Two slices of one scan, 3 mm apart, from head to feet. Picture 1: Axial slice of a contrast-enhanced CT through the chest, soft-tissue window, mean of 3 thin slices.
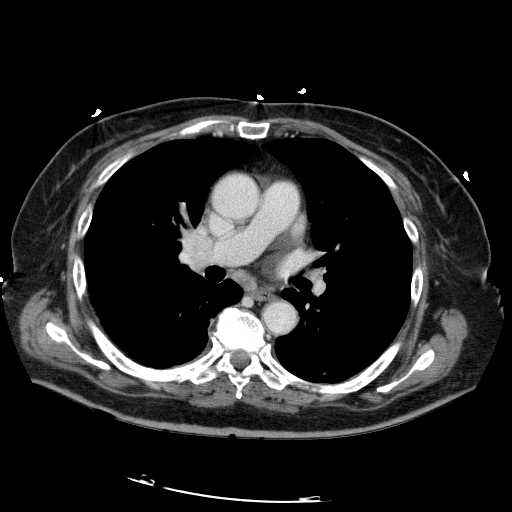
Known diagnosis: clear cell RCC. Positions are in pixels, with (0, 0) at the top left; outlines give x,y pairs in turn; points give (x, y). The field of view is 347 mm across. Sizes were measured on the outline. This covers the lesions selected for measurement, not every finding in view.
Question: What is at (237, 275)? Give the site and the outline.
Answer: Mediastinal lymph node, 2.0 × 0.9 cm; outline (238,269,245,271,253,278,256,285,255,288,250,290,246,290,232,278,231,275,231,273,234,270).
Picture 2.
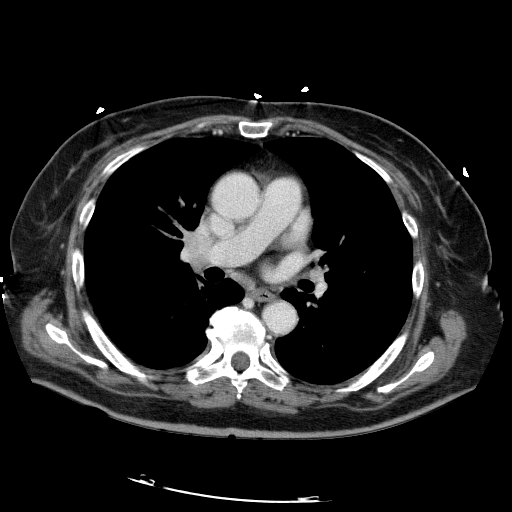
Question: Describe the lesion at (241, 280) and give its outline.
Answer: Mediastinal lymph node, 0.8 cm in short axis; outline (237,271,247,275,252,278,255,284,254,288,248,289,232,278,231,273).